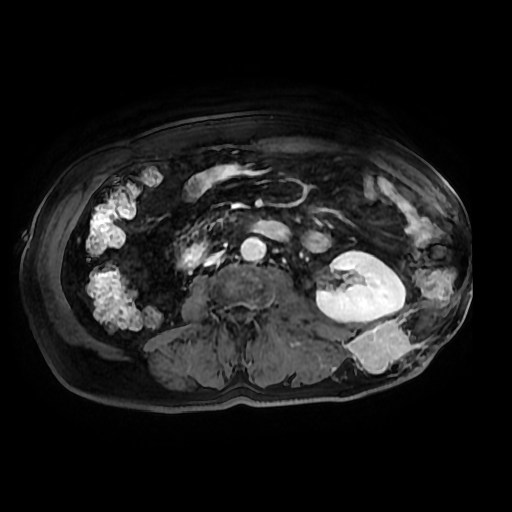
Picture 1: Post-contrast fat-suppressed T1-weighted MRI, axial slice.
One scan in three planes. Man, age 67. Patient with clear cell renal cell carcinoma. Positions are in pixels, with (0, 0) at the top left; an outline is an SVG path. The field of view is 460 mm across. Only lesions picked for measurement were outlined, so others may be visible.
The picture shows a mass in the posterior abdominal wall, 57 × 45 mm; outline M395 321L411 347L389 361L383 371H367L350 351L348 344L379 324Z.
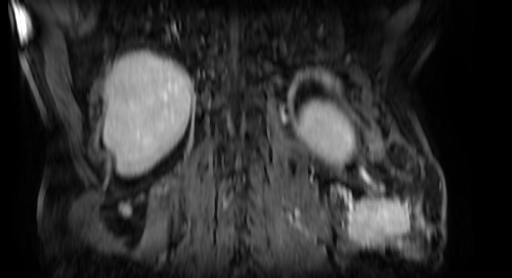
Picture 2: Post-contrast fat-suppressed T1-weighted MRI, coronal reformat.
The picture shows a mass in the posterior abdominal wall, 59 mm in long axis; outline M398 195L410 222L402 234L386 237L382 242H354L349 239V212L354 210L362 198L392 200Z.
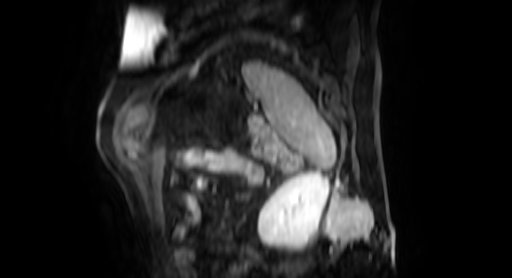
Picture 3: Post-contrast fat-suppressed T1-weighted MRI, sagittal reformat.
Mass in the posterior abdominal wall: 50 × 45 mm; outline M332 198L366 201L373 218V225L368 239L351 237L346 242H340V235L329 234L326 218Z.
Whole mass in the posterior abdominal wall: 57 × 45 × 43 mm (long axis, short axis, height); volume about 45 mL.